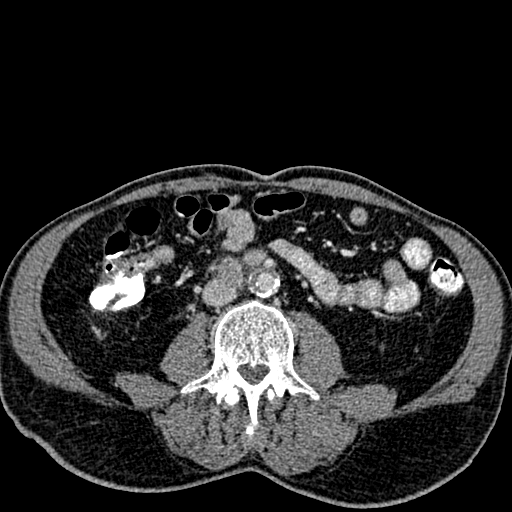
Picture 1: Axial slice of a contrast-enhanced CT (venous phase), soft-tissue window (W 360, L 60).
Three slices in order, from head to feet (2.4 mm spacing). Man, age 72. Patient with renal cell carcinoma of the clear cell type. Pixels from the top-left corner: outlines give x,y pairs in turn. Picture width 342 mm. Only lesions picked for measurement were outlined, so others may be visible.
FINDINGS: The picture shows a para-aortic lymph node, 22 × 15 mm; outline (224,258,234,259,240,266,242,271,242,282,239,286,235,287,227,283,220,276,218,271,219,264).
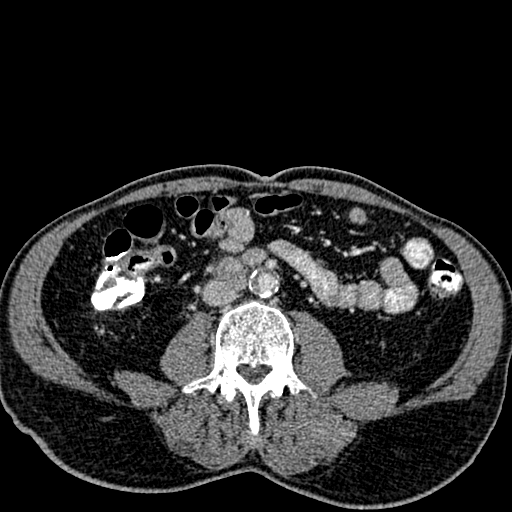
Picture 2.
FINDINGS: Para-aortic lymph node: 25 × 16 mm; outline (232,257,239,263,246,275,246,283,244,288,241,289,234,288,220,279,218,274,218,265,222,258).
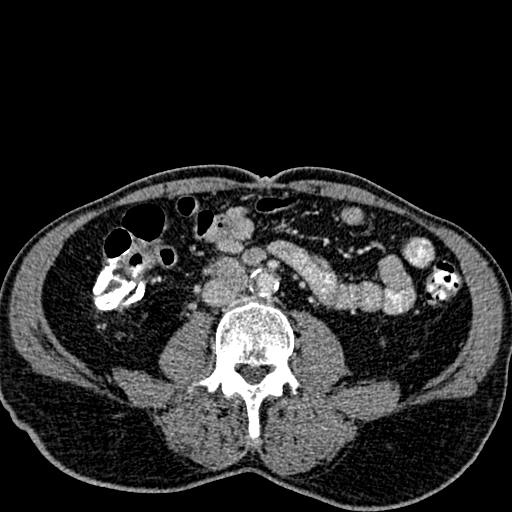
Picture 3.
FINDINGS: A para-aortic lymph node is seen (17 mm in short axis); outline (225,256,232,256,236,258,246,272,247,279,245,287,237,290,225,285,215,272,215,265,217,260).